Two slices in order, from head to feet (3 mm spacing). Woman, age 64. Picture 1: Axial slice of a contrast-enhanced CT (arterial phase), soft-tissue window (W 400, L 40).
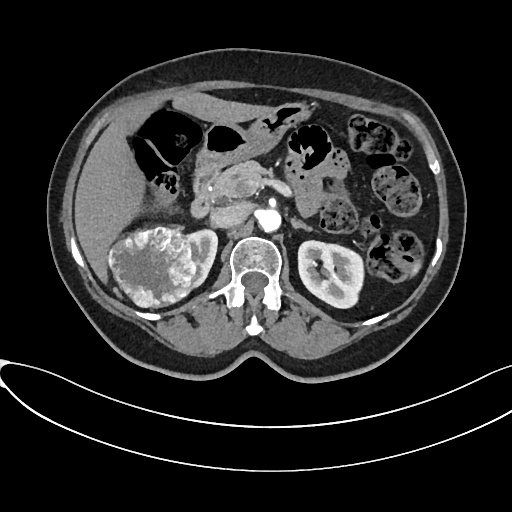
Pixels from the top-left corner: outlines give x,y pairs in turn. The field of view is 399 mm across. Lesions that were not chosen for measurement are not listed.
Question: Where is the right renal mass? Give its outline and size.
Answer: Outline (160,227,174,229,183,235,191,249,196,269,191,287,186,296,174,302,158,306,139,305,129,298,112,273,108,257,111,247,133,232), 70 × 65 mm, averaging 85 HU.
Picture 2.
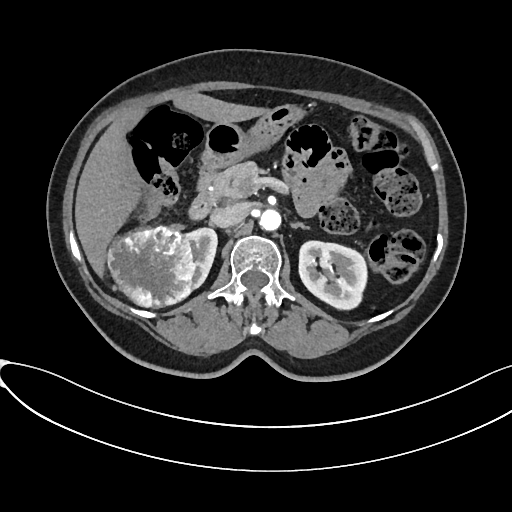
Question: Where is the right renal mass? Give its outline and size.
Answer: Outline (159,227,174,230,190,247,193,257,194,273,189,292,182,299,166,305,139,305,113,278,108,264,109,248,115,240,132,232), 72 × 65 mm, averaging 80 HU.
The right renal mass proved to be clear cell RCC.